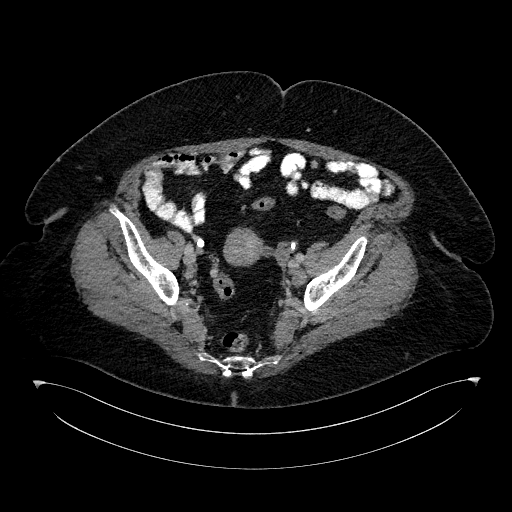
TECHNIQUE: Axial slice of a venous-phase CT, soft-tissue window (W 350, L 50).
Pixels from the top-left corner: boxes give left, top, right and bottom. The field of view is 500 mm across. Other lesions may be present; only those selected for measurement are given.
FINDINGS:
1. Left pelvic lymph node: 11 mm in short axis, about 20 HU; <box>278 241 290 251</box>.
2. A left iliac lymph node is seen (19 × 15 mm, about 50 HU); <box>291 268 307 286</box>.